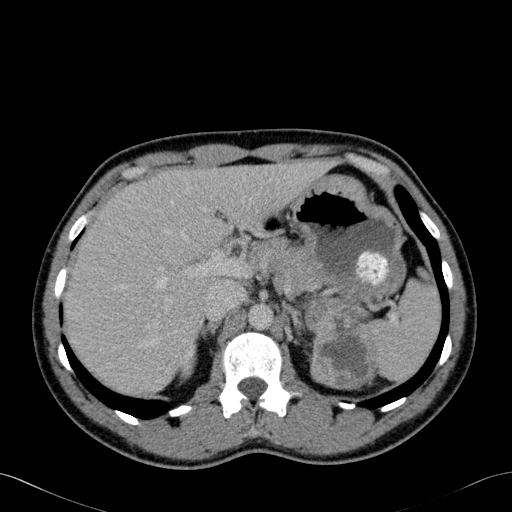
Picture 1: Axial slice of a CT, soft-tissue window (W 360, L 60). 351 mm wide.
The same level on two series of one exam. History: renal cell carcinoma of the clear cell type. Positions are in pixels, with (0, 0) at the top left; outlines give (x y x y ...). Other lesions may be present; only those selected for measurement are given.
A mass in the left kidney is seen (69 mm in long axis, mean 55 HU); outline (339 297 352 301 367 311 366 328 375 347 376 369 365 385 343 389 317 382 311 377 310 366 315 336 308 330 305 320 307 302 314 298).
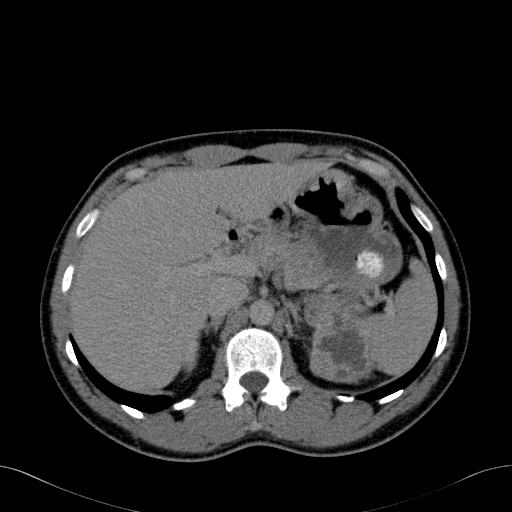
Picture 2: Contrast-enhanced CT (delayed phase), axial slice, soft-tissue window (W 400, L 90). 361 mm wide.
Mass in the left kidney: 70 × 49 mm, about 55 HU; outline (320 293 353 300 364 306 373 363 369 375 361 381 346 383 318 376 311 371 309 359 312 328 303 313 304 305 310 296).
The mass in the left kidney measures 55 HU on picture 1 and 55 HU on picture 2 (delayed phase).